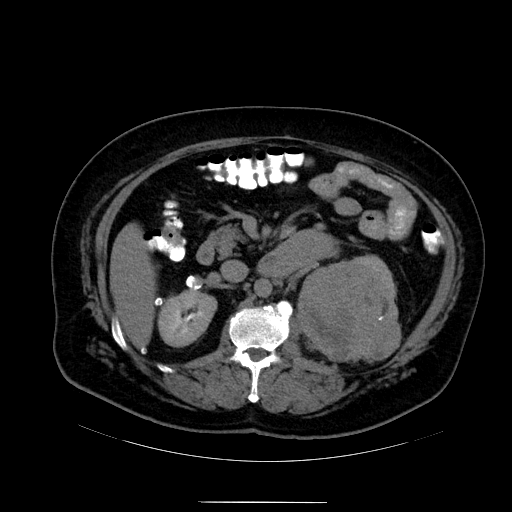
Picture 1: Delayed-phase CT, axial slice, soft-tissue window (W 400, L 90).
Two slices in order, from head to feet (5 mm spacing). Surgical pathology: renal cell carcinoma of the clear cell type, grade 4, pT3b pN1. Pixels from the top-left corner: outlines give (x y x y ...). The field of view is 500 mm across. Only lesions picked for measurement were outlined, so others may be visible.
A venous tumor thrombus is seen (82 mm in long axis, averaging 65 HU); outline (314 230 324 233 336 248 336 253 330 257 293 272 268 276 256 272 260 258 288 238 303 231). The picture shows a mass in the left kidney, 113 × 99 mm, mean 65 HU; outline (354 261 389 277 395 289 394 301 400 330 399 342 394 351 382 359 372 361 361 359 335 360 319 352 305 335 297 319 302 285 310 273 327 265).
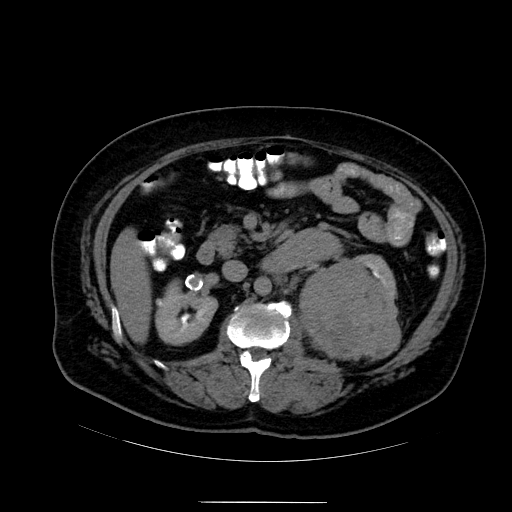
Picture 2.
A venous tumor thrombus is seen (86 mm in long axis, averaging 65 HU); outline (306 228 318 228 330 232 345 249 339 256 296 267 281 274 268 274 260 270 264 255 294 233). A mass in the left kidney is seen (111 mm in long axis, averaging 65 HU); outline (350 259 385 280 394 296 400 333 394 351 379 358 362 356 344 359 329 356 318 349 306 333 299 315 301 292 312 273).